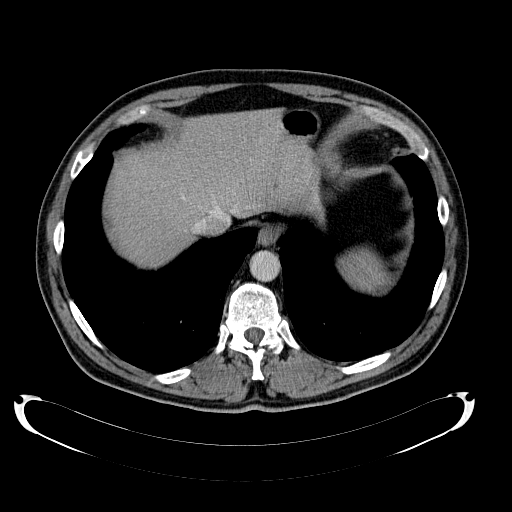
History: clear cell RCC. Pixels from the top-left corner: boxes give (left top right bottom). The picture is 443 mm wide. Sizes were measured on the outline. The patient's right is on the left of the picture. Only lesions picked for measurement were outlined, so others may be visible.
The picture shows a hepatic lesion, 8 × 4 mm; box (280 207 288 211).
Axial slice of a contrast-enhanced CT (venous phase), soft-tissue window (W 360, L 60), mean of 3 thin slices.